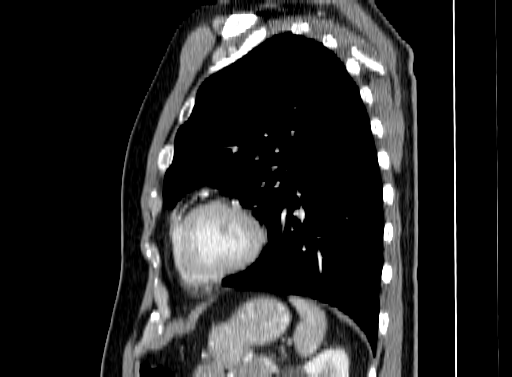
CT, sagittal reformat, soft-tissue window.
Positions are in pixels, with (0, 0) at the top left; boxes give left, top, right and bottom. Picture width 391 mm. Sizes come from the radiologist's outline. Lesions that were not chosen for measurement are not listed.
[{"finding": "part of the mass in the pancreas at the edge of the picture", "box": "<box>235 357 272 376</box>"}]